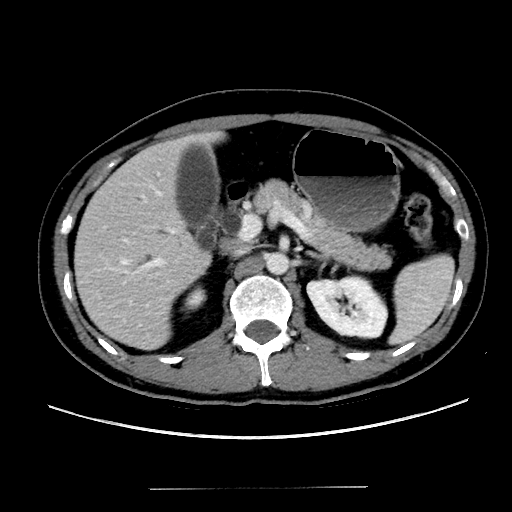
Picture 1: Axial slice of a contrast-enhanced CT, soft-tissue window (W 300, L 70).
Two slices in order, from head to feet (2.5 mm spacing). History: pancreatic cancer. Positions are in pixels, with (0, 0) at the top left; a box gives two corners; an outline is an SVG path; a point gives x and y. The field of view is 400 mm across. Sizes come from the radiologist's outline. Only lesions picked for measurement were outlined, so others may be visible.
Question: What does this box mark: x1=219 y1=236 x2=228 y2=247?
Answer: Outer part of the perihepatic lymph node (no. 1), 10 × 7 mm.
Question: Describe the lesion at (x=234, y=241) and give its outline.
Answer: Perihepatic lymph node (no. 2), 25 × 9 mm; outline M236 238L248 242V245L246 247L233 249L224 254L219 253L220 248L229 244L232 239Z.
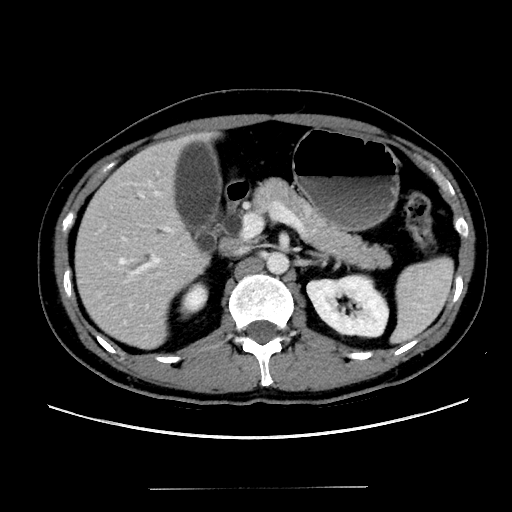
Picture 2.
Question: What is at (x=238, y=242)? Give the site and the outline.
Answer: Perihepatic lymph node (no. 2), 22 × 13 mm; outline M225 236H236L244 240L245 245L223 253L219 252L220 240Z.